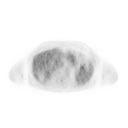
PET, axial slice, inverted gray scale from SUV 0 to 5.
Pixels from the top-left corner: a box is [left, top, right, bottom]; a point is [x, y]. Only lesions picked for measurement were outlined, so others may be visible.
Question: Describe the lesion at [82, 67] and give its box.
Answer: Region outlined for the mass in the tail of the pancreas, mean SUV about 2.0; box [79, 64, 84, 70].